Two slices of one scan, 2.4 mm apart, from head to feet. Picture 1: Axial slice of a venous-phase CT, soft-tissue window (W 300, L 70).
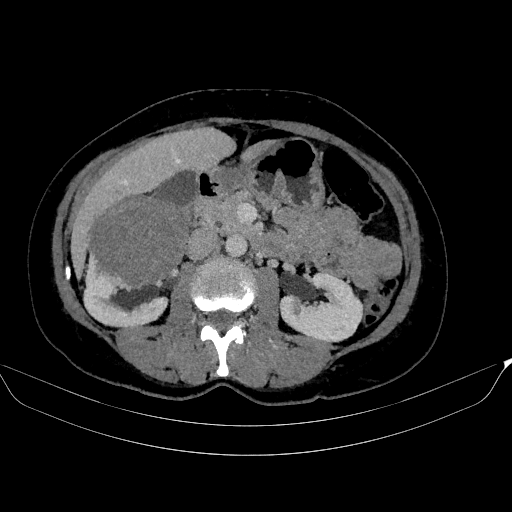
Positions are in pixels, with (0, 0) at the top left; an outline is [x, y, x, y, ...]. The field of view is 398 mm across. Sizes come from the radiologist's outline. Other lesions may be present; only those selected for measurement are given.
Right renal mass: 78 × 71 mm, averaging 50 HU; outline [134, 195, 158, 198, 176, 205, 181, 211, 187, 228, 185, 249, 176, 267, 164, 277, 143, 284, 131, 284, 109, 276, 97, 266, 89, 244, 90, 228, 96, 215, 112, 202].
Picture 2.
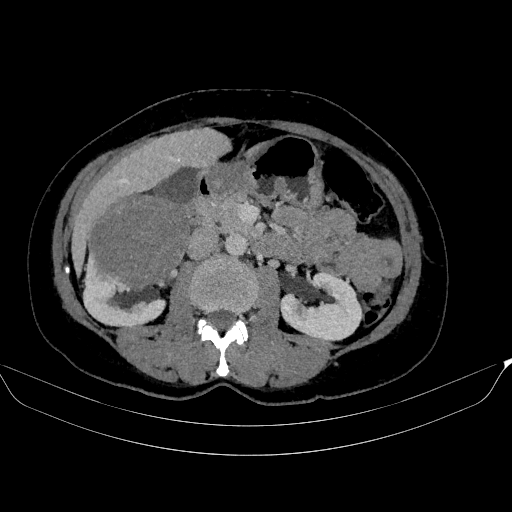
Right renal mass: 80 mm in long axis, about 55 HU; outline [134, 194, 153, 196, 176, 204, 182, 210, 189, 230, 186, 248, 178, 264, 162, 280, 144, 285, 125, 283, 102, 272, 92, 257, 88, 241, 89, 230, 98, 212, 112, 201].
The right renal mass proved to be renal cell carcinoma of the clear cell type.